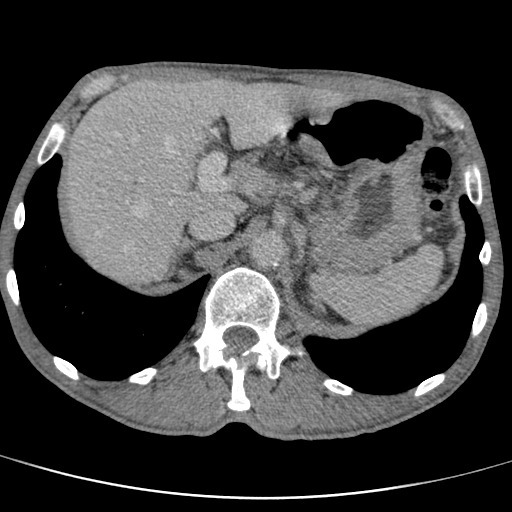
Picture 1: Axial slice of a CT, soft-tissue window.
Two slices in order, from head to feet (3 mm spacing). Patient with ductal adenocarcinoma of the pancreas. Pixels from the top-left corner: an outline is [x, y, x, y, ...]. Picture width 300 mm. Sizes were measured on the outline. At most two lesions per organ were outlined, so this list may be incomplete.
The edge of the retroperitoneal lymph node is seen (8 × 7 mm); outline [327, 194, 330, 197, 331, 202, 329, 206, 325, 207, 321, 204, 320, 200, 322, 195].
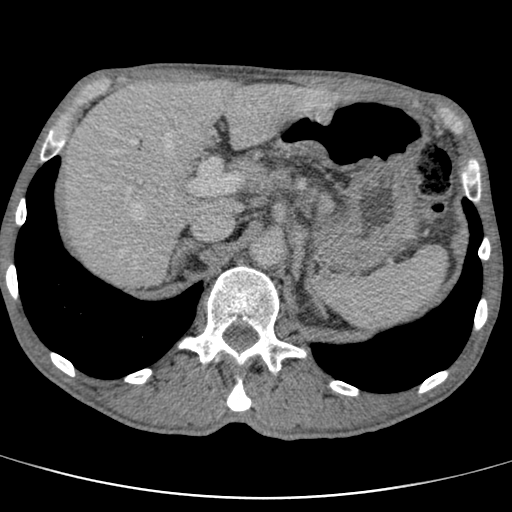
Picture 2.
Retroperitoneal lymph node: 15 × 11 mm; outline [322, 193, 326, 193, 330, 195, 332, 198, 334, 203, 334, 206, 331, 213, 322, 217, 317, 215, 316, 212, 316, 207, 318, 198, 319, 195].